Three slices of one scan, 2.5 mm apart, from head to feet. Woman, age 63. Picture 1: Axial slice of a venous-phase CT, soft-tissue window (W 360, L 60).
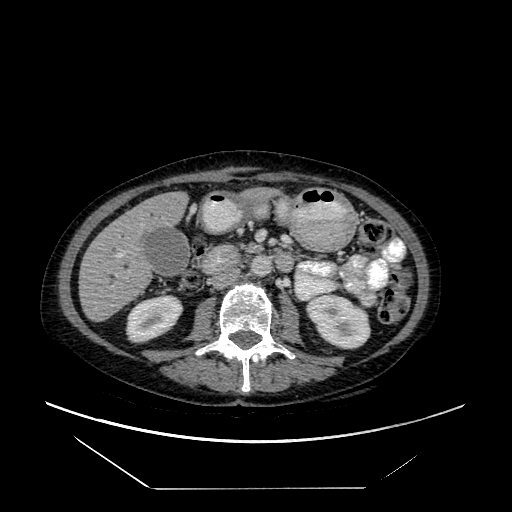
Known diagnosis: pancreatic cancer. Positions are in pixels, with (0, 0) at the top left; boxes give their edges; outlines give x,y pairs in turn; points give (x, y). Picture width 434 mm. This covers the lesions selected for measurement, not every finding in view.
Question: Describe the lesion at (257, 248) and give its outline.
Answer: Edge of the tumor in the pancreas, 22 × 10 mm; outline (241,242,245,244,248,242,254,242,261,245,263,249,258,253,246,253,239,248,238,243).
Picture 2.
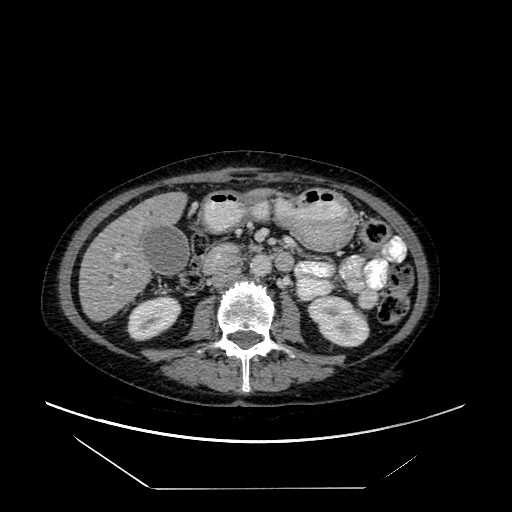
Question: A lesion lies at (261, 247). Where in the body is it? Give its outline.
Answer: Edge of the tumor in the pancreas, 15 mm in long axis; outline (248,244,261,244,264,249,258,253,248,251).
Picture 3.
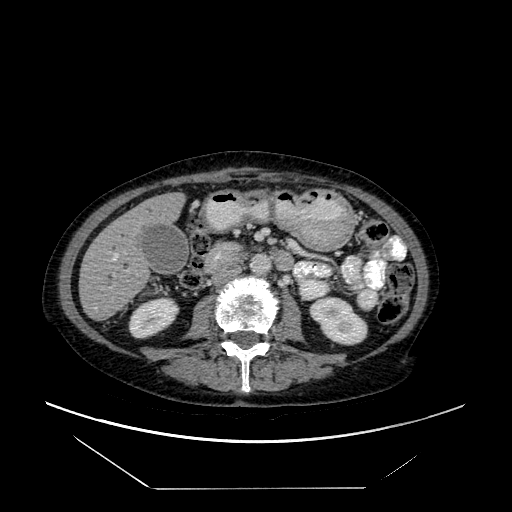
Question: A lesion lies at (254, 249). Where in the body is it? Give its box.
Answer: Outer part of the tumor in the pancreas, 11 mm in long axis; box (left=251, top=246, right=263, bottom=251).